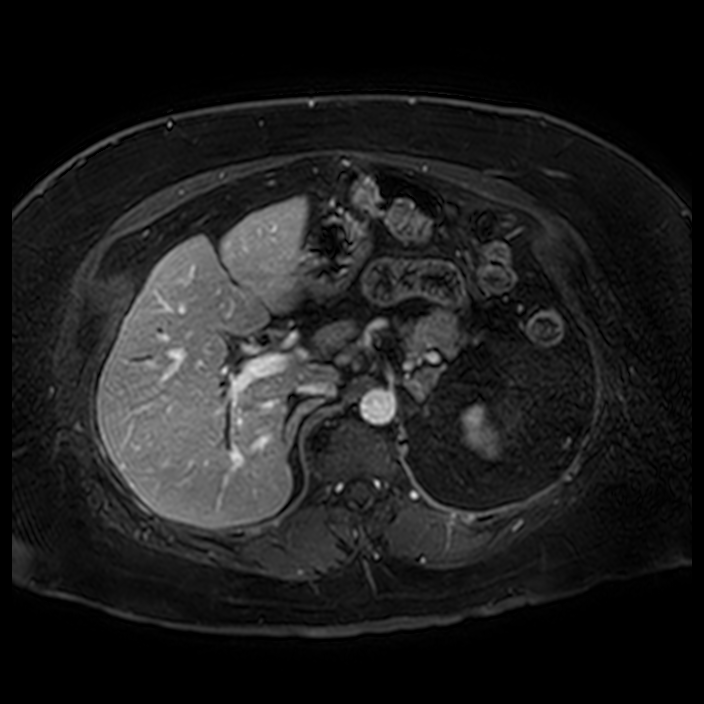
Post-contrast fat-suppressed T1-weighted MRI, axial slice.
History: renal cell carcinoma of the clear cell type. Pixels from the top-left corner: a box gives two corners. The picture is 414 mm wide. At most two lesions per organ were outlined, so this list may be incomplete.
Selected for measurement: A lesion in the left adrenal gland is seen (21 × 14 mm); box x1=409 y1=368 x2=436 y2=400.